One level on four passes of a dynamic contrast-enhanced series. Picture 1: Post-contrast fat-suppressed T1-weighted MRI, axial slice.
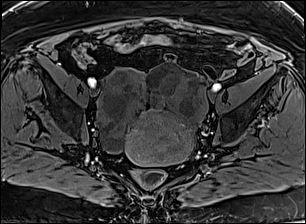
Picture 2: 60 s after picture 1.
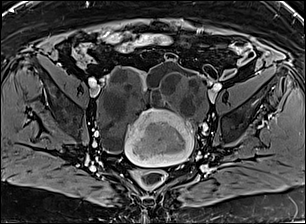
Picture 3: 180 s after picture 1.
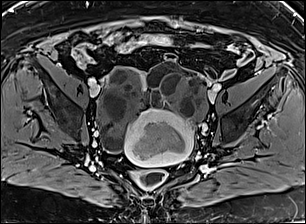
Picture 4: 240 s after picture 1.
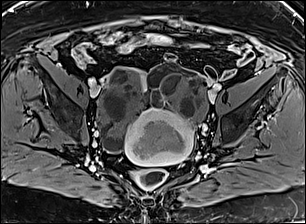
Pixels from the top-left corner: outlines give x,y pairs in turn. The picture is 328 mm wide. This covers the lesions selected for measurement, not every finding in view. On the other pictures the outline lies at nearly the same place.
Right ovarian mass: 9.5 cm in long axis; outline (122,66,138,73,143,103,138,116,127,128,122,149,110,153,104,150,97,122,97,102,104,82,113,68). A tumor in the uterus is seen (6.4 cm in long axis); outline (158,116,167,119,181,132,187,143,187,151,179,158,161,155,143,163,130,156,129,144,145,120). Lesion in the left ovary: 7.9 cm in long axis; outline (172,61,207,78,208,108,202,121,195,122,165,107,157,109,146,103,146,76,150,68).
Compared with picture 1, the right ovarian mass has a signal of 1.2× on picture 2, 1.2× on picture 3 and 1.2× on picture 4.
Tissue diagnosis of the tumor in the uterus: endometrial carcinoma, endometrioid type.